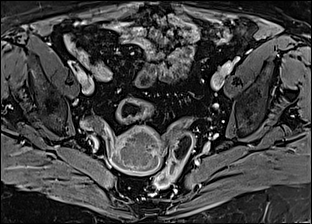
Picture 1: Post-contrast fat-suppressed T1-weighted MRI, axial slice.
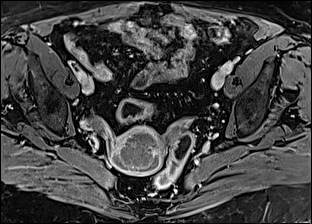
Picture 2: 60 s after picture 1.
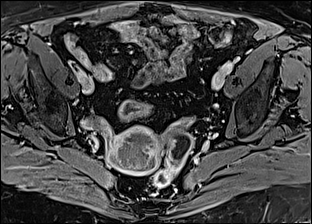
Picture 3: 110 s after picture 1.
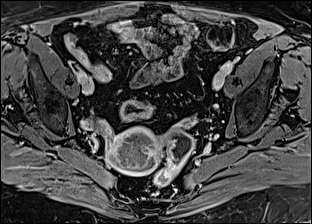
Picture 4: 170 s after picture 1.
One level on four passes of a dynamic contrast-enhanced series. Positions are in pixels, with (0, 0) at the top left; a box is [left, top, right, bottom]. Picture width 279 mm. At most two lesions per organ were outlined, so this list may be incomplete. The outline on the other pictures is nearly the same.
The picture shows a tumor in the uterus, 43 × 36 mm; box [108, 132, 154, 171].
The tumor in the uterus proved to be endometrioid adenocarcinoma of the endometrium.